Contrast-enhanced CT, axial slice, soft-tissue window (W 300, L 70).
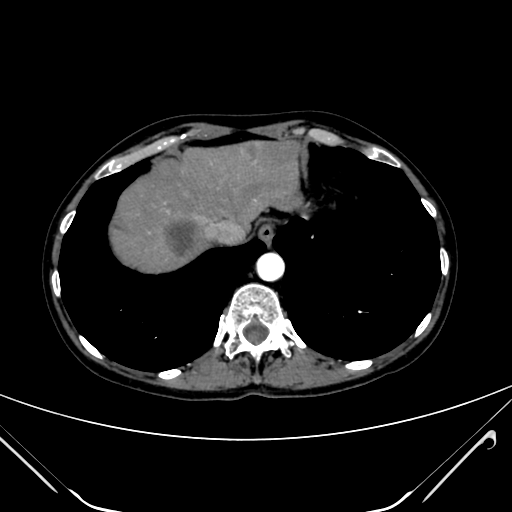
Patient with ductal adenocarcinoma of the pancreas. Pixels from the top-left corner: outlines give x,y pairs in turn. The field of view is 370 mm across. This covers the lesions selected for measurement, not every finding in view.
- Hepatic mass: 33 × 28 mm, mean 35 HU; outline (183,215,193,218,198,223,200,229,200,240,193,254,187,258,178,259,172,257,167,252,162,240,162,228,170,218)